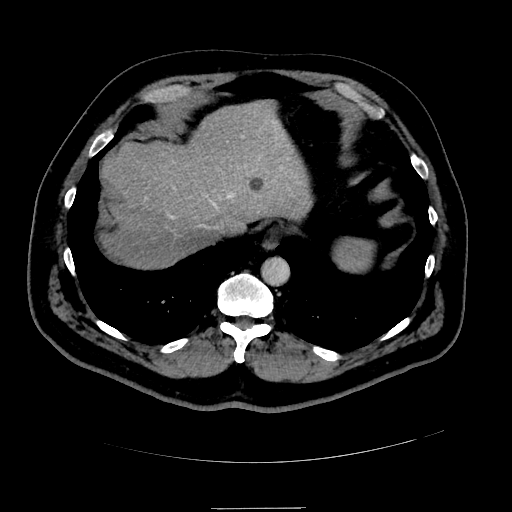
Picture 1: Contrast-enhanced CT, axial slice, soft-tissue window (W 300, L 70).
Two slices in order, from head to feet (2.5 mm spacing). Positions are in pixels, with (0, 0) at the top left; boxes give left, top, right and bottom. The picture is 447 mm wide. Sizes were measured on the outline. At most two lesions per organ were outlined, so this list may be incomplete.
FINDINGS: The picture shows a lesion in the liver, 1.3 × 1.2 cm, mean 20 HU; <box>249 177 263 191</box>.
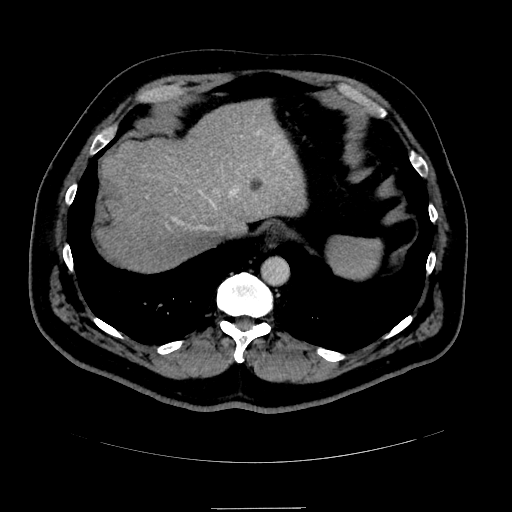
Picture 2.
FINDINGS: The picture shows a lesion in the liver, 1.4 × 1.1 cm, mean 25 HU; <box>249 177 262 191</box>.